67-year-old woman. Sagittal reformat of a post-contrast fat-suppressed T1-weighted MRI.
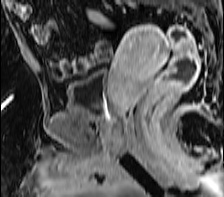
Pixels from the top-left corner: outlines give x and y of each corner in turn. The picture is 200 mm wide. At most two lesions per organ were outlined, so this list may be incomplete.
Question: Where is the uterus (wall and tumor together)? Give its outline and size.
Answer: <outline>144 22 153 22 161 29 170 49 167 59 149 80 138 85 130 102 120 104 109 97 107 93 107 79 112 59 128 29</outline>, 8.0 × 4.5 cm.
Pathology of the tumor in the uterus: endometrioid adenocarcinoma of the endometrium.